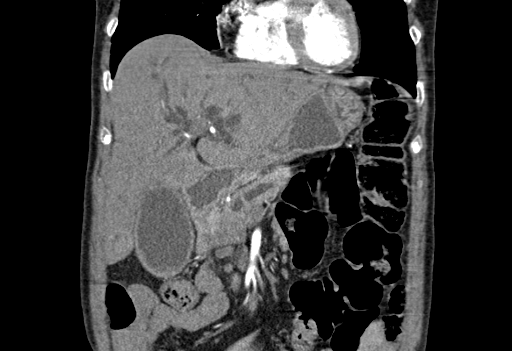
Coronal reformat of a contrast-enhanced CT, soft-tissue window (W 350, L 50).
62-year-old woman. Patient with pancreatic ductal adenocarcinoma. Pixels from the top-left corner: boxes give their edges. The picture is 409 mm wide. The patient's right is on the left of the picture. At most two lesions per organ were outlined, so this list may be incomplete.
Mass in the head of the pancreas: 34 mm in long axis, mean 60 HU; box (left=210, top=211, right=245, bottom=243).